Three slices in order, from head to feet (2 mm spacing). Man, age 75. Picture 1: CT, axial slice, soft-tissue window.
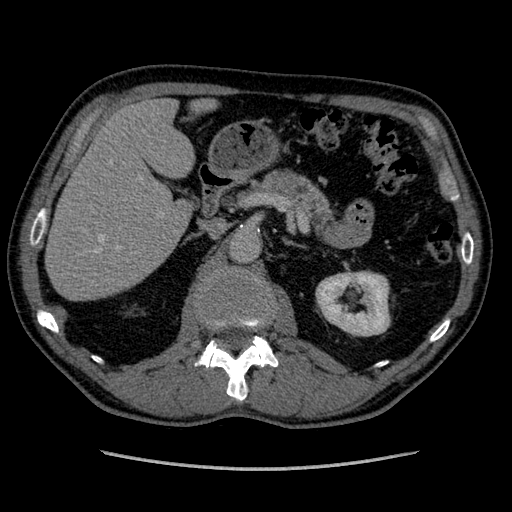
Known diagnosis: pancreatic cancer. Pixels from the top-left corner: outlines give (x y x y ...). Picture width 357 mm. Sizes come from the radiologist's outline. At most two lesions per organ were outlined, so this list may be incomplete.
The outlined region in the pancreas is seen (54 mm in long axis); outline (287 170 307 178 322 191 330 208 331 222 329 227 325 229 321 228 301 202 275 187 273 177 275 171).
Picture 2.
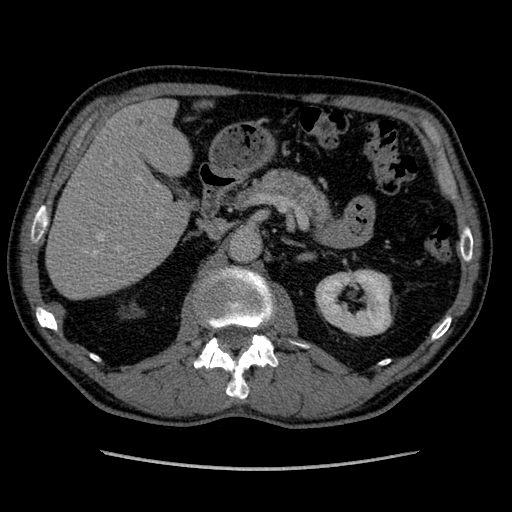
Outlined region in the pancreas: 49 mm in long axis; outline (281 170 299 173 320 189 329 210 329 218 324 225 316 224 296 198 275 186 275 177).
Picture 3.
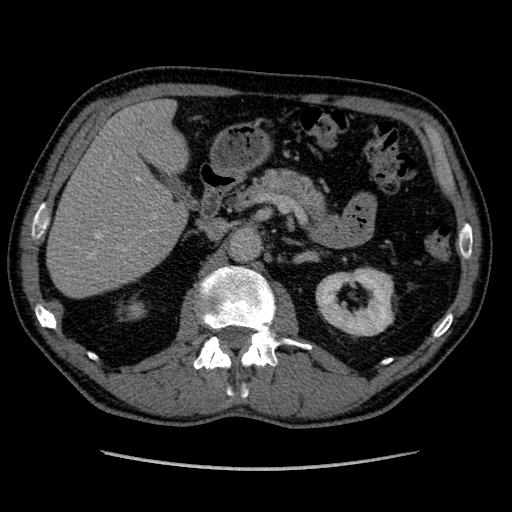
The picture shows the outlined region in the pancreas, 46 × 18 mm; outline (283 169 291 170 310 179 320 191 326 203 326 217 324 220 314 221 294 197 275 185 275 177 278 171).